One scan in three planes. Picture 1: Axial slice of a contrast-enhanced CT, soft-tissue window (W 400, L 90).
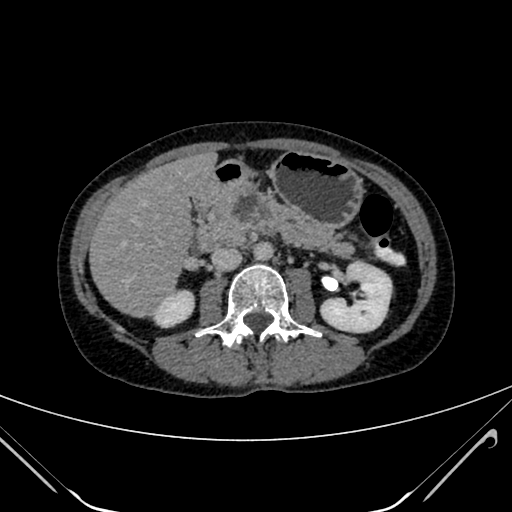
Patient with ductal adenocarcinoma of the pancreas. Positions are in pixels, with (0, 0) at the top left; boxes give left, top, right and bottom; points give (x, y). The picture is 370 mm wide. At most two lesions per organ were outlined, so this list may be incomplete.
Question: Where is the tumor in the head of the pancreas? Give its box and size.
Answer: <box>231 191 273 226</box>, 3.2 cm in long axis, about 50 HU.
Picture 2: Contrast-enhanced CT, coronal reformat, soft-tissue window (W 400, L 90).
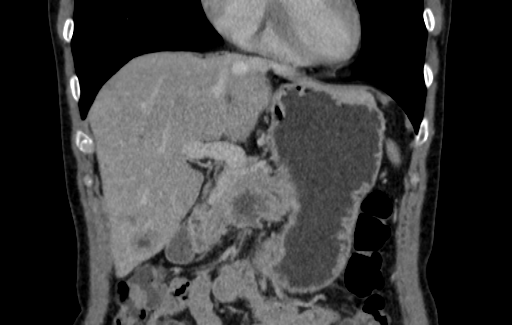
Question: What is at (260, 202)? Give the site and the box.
Answer: Tumor in the head of the pancreas, 3.3 cm in long axis, mean 45 HU; <box>230 188 274 226</box>.
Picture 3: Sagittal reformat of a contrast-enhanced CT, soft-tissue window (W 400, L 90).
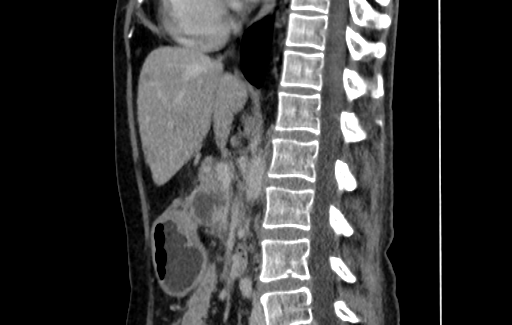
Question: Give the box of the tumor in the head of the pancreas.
Answer: <box>189 188 227 226</box>, 3.0 cm in long axis, about 40 HU.
Over the whole scan the tumor in the head of the pancreas measures 3.2 × 2.7 × 2.8 cm (long axis, short axis, height), about 10 mL.